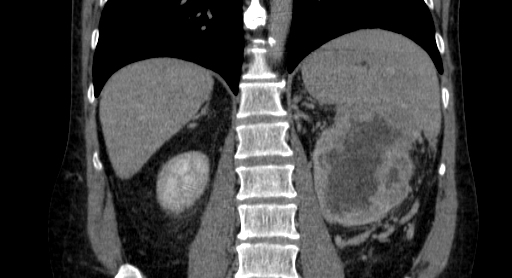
TECHNIQUE: Coronal reformat of a contrast-enhanced CT (delayed phase), soft-tissue window (W 400, L 90).
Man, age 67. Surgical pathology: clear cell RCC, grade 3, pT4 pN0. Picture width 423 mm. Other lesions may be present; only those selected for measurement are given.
FINDINGS: The picture shows a tumor in the left kidney, 11.5 × 8.8 cm, mean 50 HU.